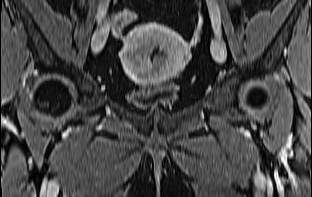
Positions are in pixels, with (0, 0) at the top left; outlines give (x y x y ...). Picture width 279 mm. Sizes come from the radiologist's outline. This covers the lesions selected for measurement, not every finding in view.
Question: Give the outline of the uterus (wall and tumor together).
Answer: Outline (143 22 168 25 190 47 189 61 164 84 136 84 127 77 118 54 123 45 119 37 125 35 134 25), 67 × 59 mm.
Tissue diagnosis of the tumor in the uterus: endometrioid endometrial carcinoma.
Post-contrast fat-suppressed T1-weighted MRI, coronal reformat.